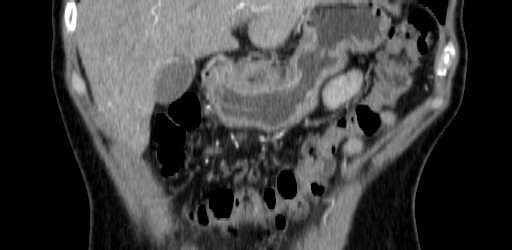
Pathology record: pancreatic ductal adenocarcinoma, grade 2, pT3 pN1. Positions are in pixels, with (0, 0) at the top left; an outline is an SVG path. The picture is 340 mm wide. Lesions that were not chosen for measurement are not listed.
Selected for measurement: Tumor in the body of the pancreas: 2.4 × 1.4 cm, about 55 HU; outline M259 60H266L273 64L275 68L279 70L280 73V77L276 80L275 79L273 80H247L246 79L247 72L250 67Z.
Coronal reformat of a contrast-enhanced CT (arterial phase), soft-tissue window (W 350, L 50).